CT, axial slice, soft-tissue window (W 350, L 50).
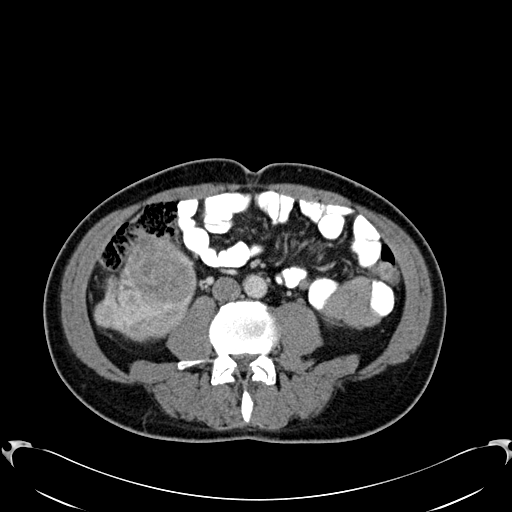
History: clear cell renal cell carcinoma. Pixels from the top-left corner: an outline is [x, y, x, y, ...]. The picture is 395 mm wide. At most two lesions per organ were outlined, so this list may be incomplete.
FINDINGS:
1. The picture shows the outlined region in the right kidney, outline [111, 302, 120, 308, 121, 317, 119, 323, 113, 326, 104, 326, 96, 322, 94, 315, 95, 308, 100, 303].
2. A tumor in the right kidney is seen (59 × 47 mm, averaging 65 HU); outline [148, 237, 161, 237, 173, 243, 183, 254, 194, 278, 192, 292, 186, 300, 157, 307, 137, 294, 127, 263, 128, 253, 137, 241].